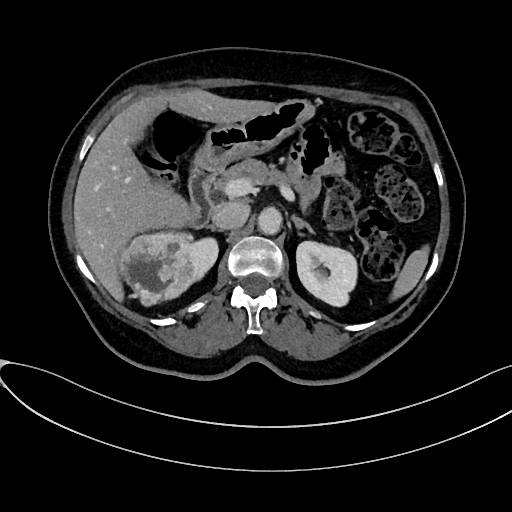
Contrast-enhanced CT (venous phase), axial slice, soft-tissue window (W 450, L 110).
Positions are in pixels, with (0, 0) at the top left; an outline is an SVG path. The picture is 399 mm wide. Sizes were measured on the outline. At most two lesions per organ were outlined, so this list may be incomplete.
Selected for measurement:
- Tumor in the right kidney: 6.2 cm in long axis, about 115 HU; outline M177 235L189 243L190 259L196 268L195 276L186 290L179 295L155 304L143 305L125 280L119 266V258L122 251L138 236Z
Tissue diagnosis of the tumor in the right kidney: clear cell RCC.